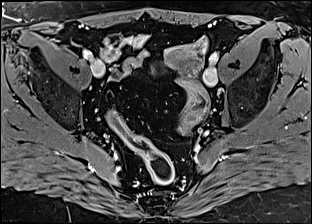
TECHNIQUE: Axial slice of a post-contrast fat-suppressed T1-weighted MRI.
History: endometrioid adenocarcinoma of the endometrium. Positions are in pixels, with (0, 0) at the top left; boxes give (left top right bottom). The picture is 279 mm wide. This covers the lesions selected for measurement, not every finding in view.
FINDINGS: Outer part of the uterus: 16 × 14 mm; box (149 61 166 76).